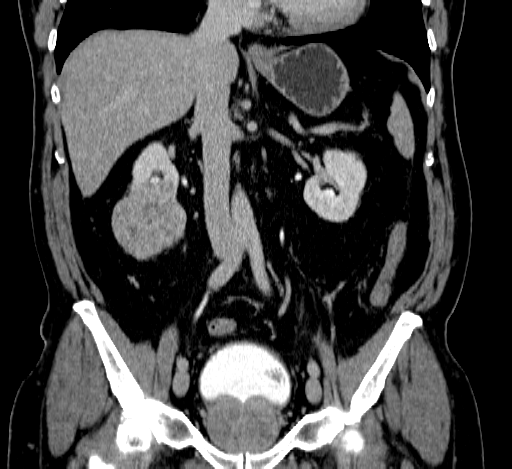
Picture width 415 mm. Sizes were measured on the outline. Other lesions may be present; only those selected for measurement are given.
A mass in the right kidney is seen (7.0 × 6.0 cm, about 85 HU).
Pathology of the mass in the right kidney: renal cell carcinoma of the clear cell type.
Contrast-enhanced CT (delayed phase), coronal reformat, soft-tissue window (W 300, L 70).